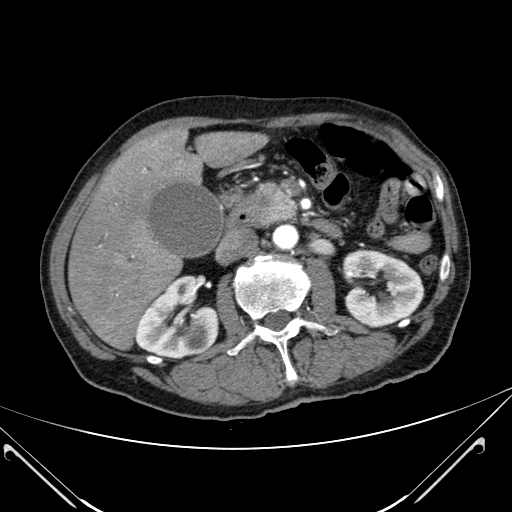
Picture 1: Contrast-enhanced CT, axial slice, soft-tissue window, mean of 3 thin slices.
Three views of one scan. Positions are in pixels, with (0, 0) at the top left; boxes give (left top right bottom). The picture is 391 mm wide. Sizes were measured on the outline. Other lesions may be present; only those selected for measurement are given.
[{"finding": "mass in the head of the pancreas", "details": "20 mm in long axis", "box": "(251 188 274 212)"}]
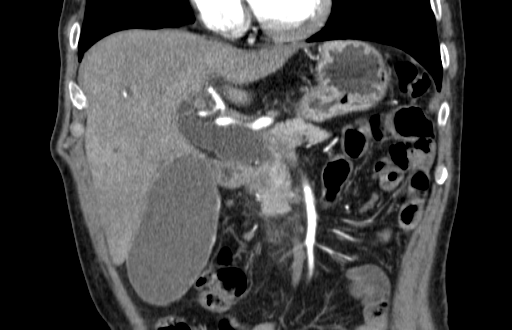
Picture 2: Coronal reformat of a contrast-enhanced CT, soft-tissue window.
[{"finding": "mass in the head of the pancreas", "details": "22 × 20 mm", "box": "(251 174 274 194)"}]
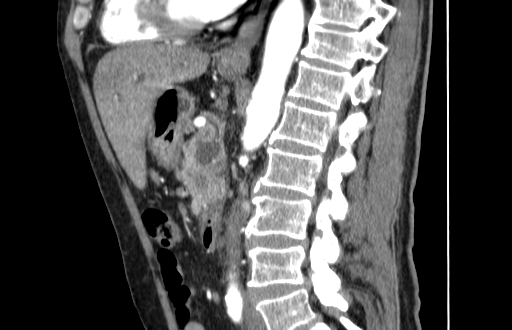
Picture 3: Contrast-enhanced CT, sagittal reformat, soft-tissue window.
[{"finding": "mass in the head of the pancreas", "details": "23 × 18 mm", "box": "(185 174 212 194)"}]
Over the whole scan the mass in the head of the pancreas measures 20 × 19 mm across and 16 mm from top to bottom, about 3.5 mL.
Tissue diagnosis of the mass in the head of the pancreas: ductal adenocarcinoma of the pancreas.